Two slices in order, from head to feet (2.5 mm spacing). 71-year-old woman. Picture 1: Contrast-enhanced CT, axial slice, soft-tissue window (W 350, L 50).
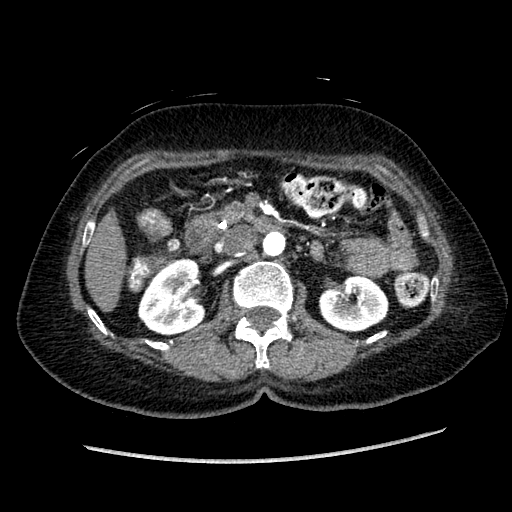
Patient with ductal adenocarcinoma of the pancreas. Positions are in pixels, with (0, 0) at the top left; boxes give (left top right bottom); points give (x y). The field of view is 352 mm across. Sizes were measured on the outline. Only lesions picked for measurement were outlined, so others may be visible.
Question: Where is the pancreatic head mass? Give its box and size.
Answer: Box (222 200 244 222), 17 mm in long axis, about 70 HU.
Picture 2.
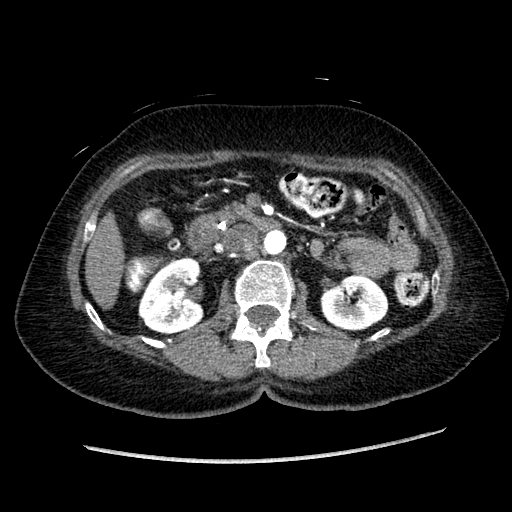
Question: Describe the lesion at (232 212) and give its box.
Answer: Outer part of the pancreatic head mass, 13 × 11 mm; box (224 200 242 216).